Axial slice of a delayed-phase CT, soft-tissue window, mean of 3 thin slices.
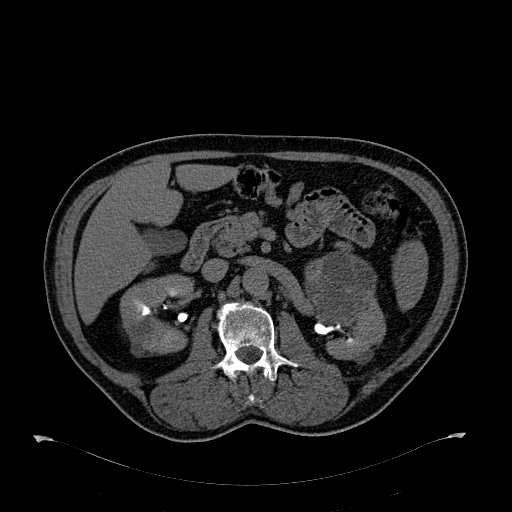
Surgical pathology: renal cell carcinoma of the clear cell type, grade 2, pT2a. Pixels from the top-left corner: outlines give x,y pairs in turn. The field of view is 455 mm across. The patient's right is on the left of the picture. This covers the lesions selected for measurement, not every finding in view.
Measured lesion:
- Mass in the left kidney: 67 mm in long axis; outline (334,251,348,251,362,258,371,267,375,281,369,306,351,324,339,324,323,316,306,294,305,269,307,263)